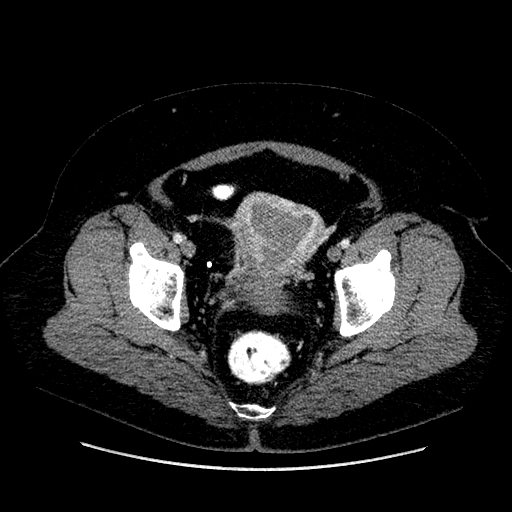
Contrast-enhanced CT, axial slice, soft-tissue window (W 300, L 70).
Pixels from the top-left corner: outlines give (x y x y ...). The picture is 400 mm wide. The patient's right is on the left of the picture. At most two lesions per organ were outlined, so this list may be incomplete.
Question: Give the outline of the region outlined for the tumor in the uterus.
Answer: Outline (260 197 292 213 309 212 315 220 280 274 280 306 271 313 246 303 237 293 240 277 259 252 248 223 248 211 252 201).
Pathology of the tumor in the uterus: endometrioid endometrial carcinoma.